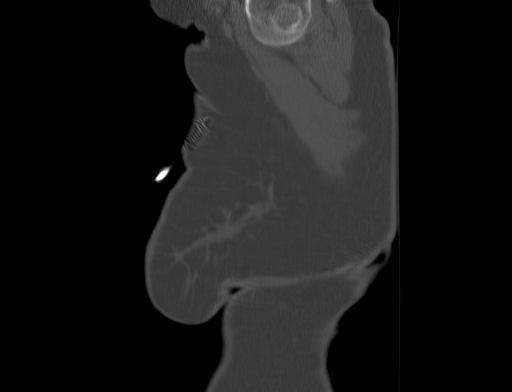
CT, sagittal reformat, bone window.
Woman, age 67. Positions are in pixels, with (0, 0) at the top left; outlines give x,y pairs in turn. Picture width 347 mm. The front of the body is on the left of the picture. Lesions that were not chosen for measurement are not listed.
Measured lesion: Part of the lesion in the left humerus at the edge of the picture: outline (282,1,289,1,295,3,302,16,296,30,277,31,270,20,269,9).